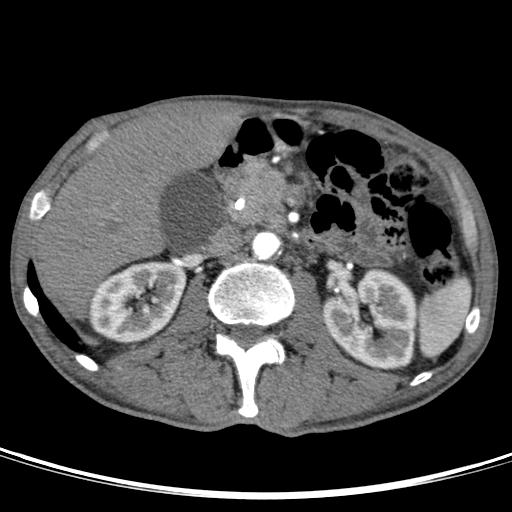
Axial slice of an arterial-phase CT, soft-tissue window, mean of 3 thin slices.
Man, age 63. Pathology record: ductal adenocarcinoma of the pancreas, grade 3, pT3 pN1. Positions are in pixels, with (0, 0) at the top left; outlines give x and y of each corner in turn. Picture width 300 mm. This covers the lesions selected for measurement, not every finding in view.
Measured lesion:
- Mass in the pancreas: 16 × 15 mm; <outline>259 190 268 193 271 200 268 211 255 216 248 212 245 206 245 202 251 191</outline>